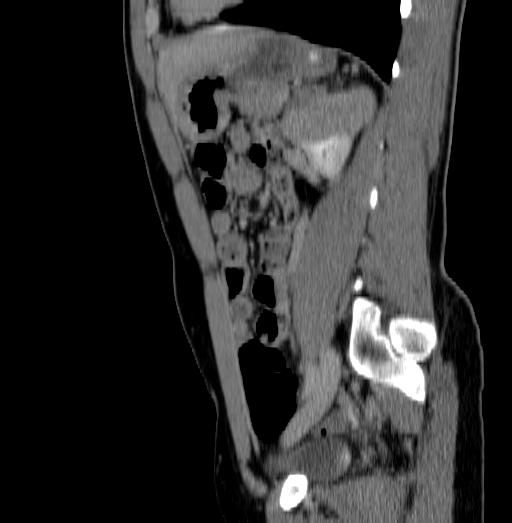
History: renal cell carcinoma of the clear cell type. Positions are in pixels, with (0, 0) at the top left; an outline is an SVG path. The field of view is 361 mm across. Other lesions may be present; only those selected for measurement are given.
Left renal mass: 7.0 × 4.6 cm; outline M304 85L345 89L351 85H366L371 90L374 109L353 139H329L321 144H296L286 138L281 126L283 111L289 99Z.
Sagittal reformat of a contrast-enhanced CT (delayed phase), soft-tissue window (W 400, L 90).